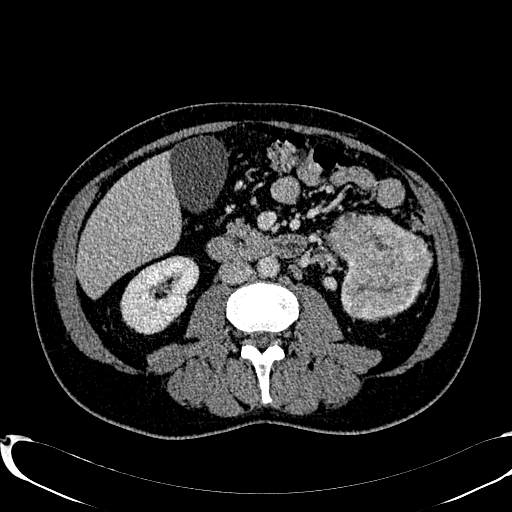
Axial slice of a venous-phase CT, soft-tissue window (W 300, L 70).
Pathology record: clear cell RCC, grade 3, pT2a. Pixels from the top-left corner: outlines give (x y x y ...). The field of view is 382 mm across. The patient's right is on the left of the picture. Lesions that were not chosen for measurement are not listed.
- Outlined region in the left kidney: 8.4 × 7.6 cm, mean 95 HU; outline (356 213 385 217 422 241 430 256 430 267 416 297 407 307 376 318 359 318 346 311 341 293 347 263 329 242 330 230 339 216)